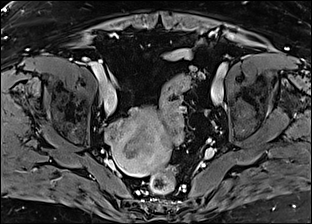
Picture 1: Post-contrast fat-suppressed T1-weighted MRI, axial slice.
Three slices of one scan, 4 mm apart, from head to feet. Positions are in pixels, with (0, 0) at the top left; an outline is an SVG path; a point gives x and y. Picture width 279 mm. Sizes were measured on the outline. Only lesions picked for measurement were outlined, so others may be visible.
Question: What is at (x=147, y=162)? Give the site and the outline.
Answer: Tumor-bearing uterus, 66 mm in long axis; outline M152 105L169 142L168 159L150 174L129 175L116 164L111 150L112 142L122 121L130 116L129 108Z.
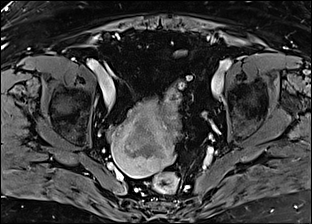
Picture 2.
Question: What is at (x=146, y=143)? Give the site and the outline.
Answer: Tumor-bearing uterus, 76 × 56 mm; outline M156 96L161 125L172 154L168 163L152 175L140 178L131 177L113 158L110 147L113 134L134 105Z.
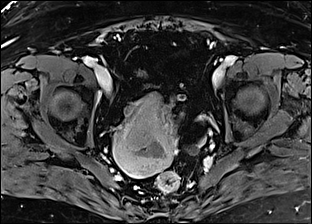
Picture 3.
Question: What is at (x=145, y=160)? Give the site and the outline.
Answer: Tumor-bearing uterus, 80 mm in long axis; outline M154 91L162 98L163 116L171 143L172 159L164 169L150 176L137 178L122 171L114 159L112 140L116 128L126 117L124 112L125 106Z.
The tumor in the uterus proved to be endometrioid adenocarcinoma of the endometrium.